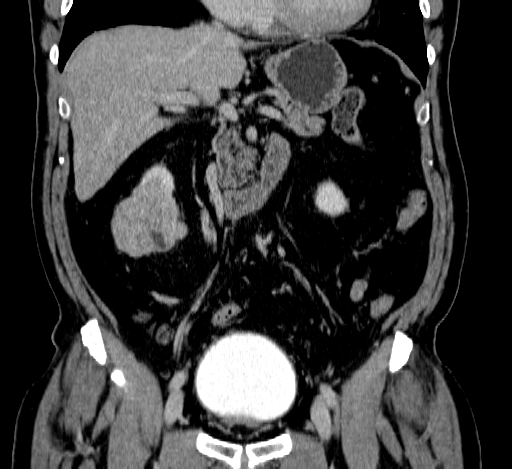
Contrast-enhanced CT (delayed phase), coronal reformat, soft-tissue window (W 300, L 70).
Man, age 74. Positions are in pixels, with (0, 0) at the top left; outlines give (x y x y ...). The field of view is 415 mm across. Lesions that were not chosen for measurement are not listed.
The picture shows a right renal mass, 73 × 61 mm; outline (154 173 162 173 164 177 173 181 171 192 177 205 178 219 185 225 186 233 168 251 151 251 135 258 120 251 116 245 112 232 112 217 116 204 129 196 140 180).
The right renal mass proved to be clear cell renal cell carcinoma.